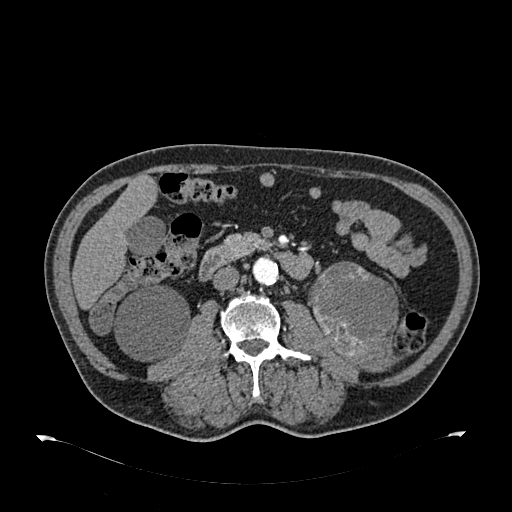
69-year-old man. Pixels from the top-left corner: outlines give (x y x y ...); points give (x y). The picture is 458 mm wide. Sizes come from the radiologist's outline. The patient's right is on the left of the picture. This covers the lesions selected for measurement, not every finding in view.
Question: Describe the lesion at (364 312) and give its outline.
Answer: Mass in the left kidney, 10.3 cm in long axis, about 25 HU; outline (337 262 353 263 385 280 397 298 397 316 393 324 389 358 381 368 370 370 337 352 326 339 315 317 312 305 313 287 319 275).
The mass in the left kidney proved to be clear cell RCC.
Arterial-phase CT, axial slice, soft-tissue window (W 400, L 40).